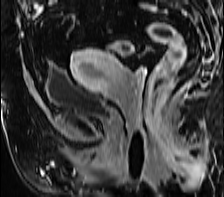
Fat-suppressed T1-weighted MRI, sagittal reformat.
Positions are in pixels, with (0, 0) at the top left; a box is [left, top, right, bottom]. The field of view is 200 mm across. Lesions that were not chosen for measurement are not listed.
[{"finding": "tumor-bearing uterus", "details": "52 mm in long axis", "box": "[70, 47, 124, 93]"}]
The tumor in the uterus proved to be endometrioid adenocarcinoma of the endometrium.